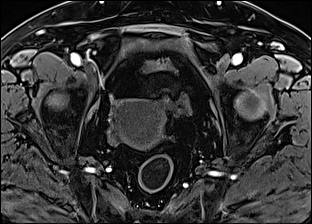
Picture 1: Oblique axial slice of a fat-suppressed T1-weighted MRI.
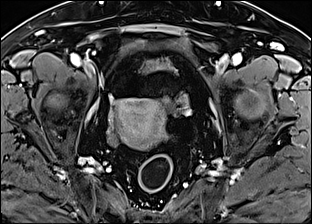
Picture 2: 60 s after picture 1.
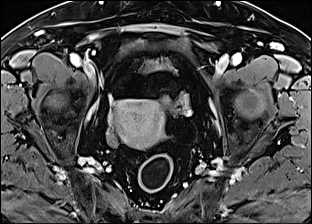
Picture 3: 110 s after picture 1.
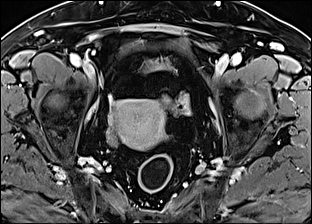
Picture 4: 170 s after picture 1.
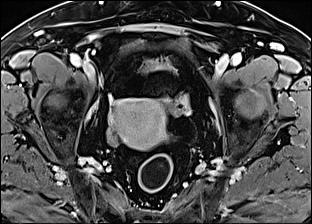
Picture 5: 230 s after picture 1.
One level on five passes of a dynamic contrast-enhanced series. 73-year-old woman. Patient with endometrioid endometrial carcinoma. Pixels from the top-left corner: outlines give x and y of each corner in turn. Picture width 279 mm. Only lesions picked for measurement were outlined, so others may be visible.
The picture shows a uterine tumor, 37 × 33 mm; <outline>152 104 155 107 154 123 149 133 145 138 138 139 134 138 121 123 117 114 118 108 121 105</outline>.